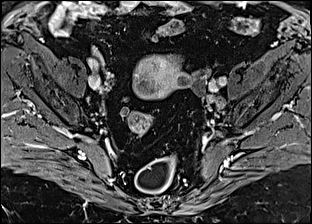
Picture 1: Axial slice of a post-contrast fat-suppressed T1-weighted MRI.
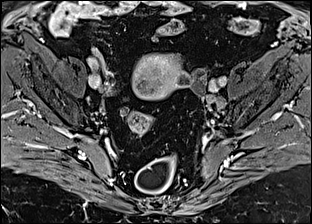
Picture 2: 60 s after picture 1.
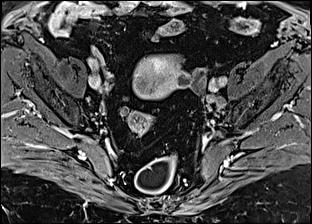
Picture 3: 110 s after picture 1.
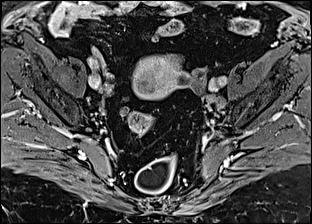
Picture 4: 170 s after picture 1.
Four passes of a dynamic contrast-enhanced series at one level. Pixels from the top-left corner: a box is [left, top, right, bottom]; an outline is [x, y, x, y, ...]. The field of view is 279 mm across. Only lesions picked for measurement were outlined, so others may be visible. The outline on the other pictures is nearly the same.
FINDINGS:
1. Uterus: 55 × 42 mm; outline [171, 52, 183, 56, 183, 68, 191, 77, 187, 88, 178, 88, 158, 100, 142, 99, 135, 94, 131, 79, 140, 57].
2. Left iliac lymph node: 9 mm in short axis; box [216, 96, 225, 108].